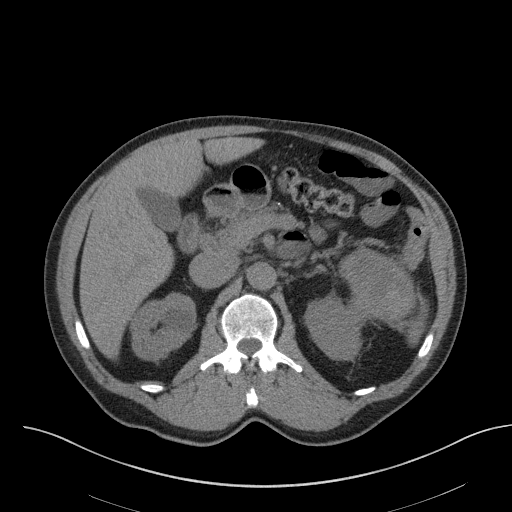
Picture 1: CT without IV contrast, axial slice, soft-tissue window (W 400, L 40).
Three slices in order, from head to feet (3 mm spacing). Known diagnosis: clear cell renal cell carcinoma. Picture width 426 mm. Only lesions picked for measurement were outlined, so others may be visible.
- Mass in the left kidney: 72 × 50 mm
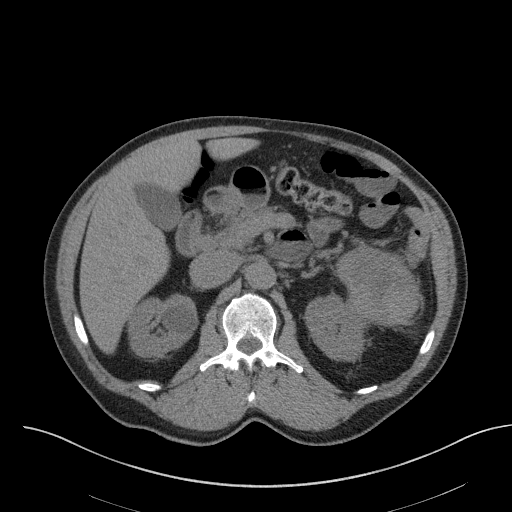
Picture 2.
- Mass in the left kidney: 78 mm in long axis
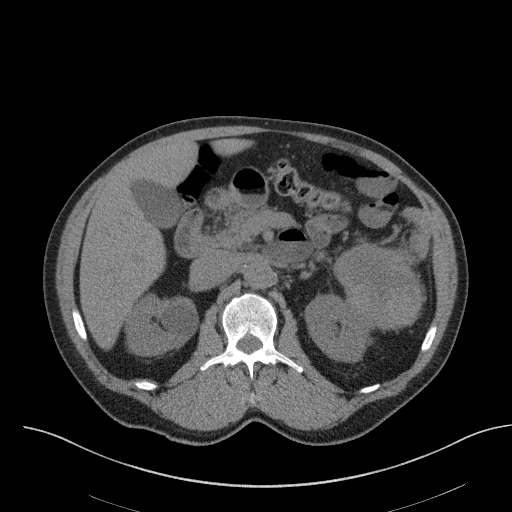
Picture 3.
- Mass in the left kidney: 82 × 69 mm